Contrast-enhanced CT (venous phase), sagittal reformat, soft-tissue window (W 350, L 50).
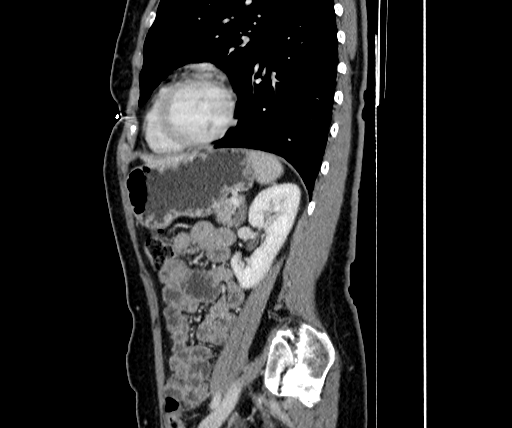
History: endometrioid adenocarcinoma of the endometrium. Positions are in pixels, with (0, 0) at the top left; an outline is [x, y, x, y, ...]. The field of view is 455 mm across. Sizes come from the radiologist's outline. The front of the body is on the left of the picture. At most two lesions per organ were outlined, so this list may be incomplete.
Selected for measurement:
- Retroperitoneal lymph node: 9 mm in short axis; outline [245, 203, 246, 212, 244, 221, 235, 229, 235, 216, 239, 207]